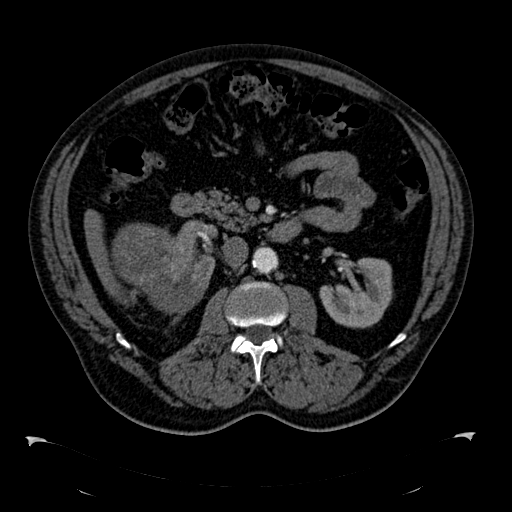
Picture 1: Contrast-enhanced CT, axial slice, soft-tissue window (W 450, L 110), mean of 3 thin slices. 441 mm wide.
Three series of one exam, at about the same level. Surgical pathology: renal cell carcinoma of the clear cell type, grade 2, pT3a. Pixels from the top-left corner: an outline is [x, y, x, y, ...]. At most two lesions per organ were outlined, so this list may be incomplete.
A right renal mass is seen (93 × 65 mm, averaging 45 HU); outline [131, 223, 147, 224, 170, 234, 187, 247, 214, 258, 214, 266, 205, 292, 194, 307, 181, 312, 161, 310, 152, 305, 139, 285, 117, 273, 112, 258, 112, 245, 120, 227].
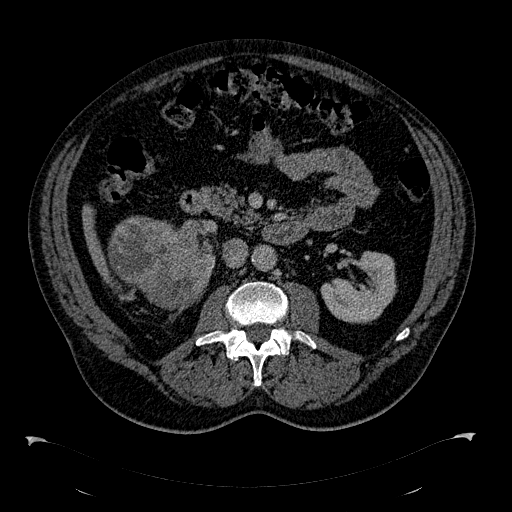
Picture 2: Contrast-enhanced CT, axial slice, soft-tissue window (W 450, L 110). 441 mm wide.
A right renal mass is seen (96 × 71 mm, averaging 60 HU); outline [143, 216, 162, 221, 174, 231, 181, 228, 188, 229, 196, 236, 200, 244, 210, 243, 212, 250, 209, 257, 207, 282, 199, 299, 181, 308, 162, 308, 150, 301, 133, 284, 122, 279, 113, 269, 108, 252, 113, 231, 118, 222, 127, 217].
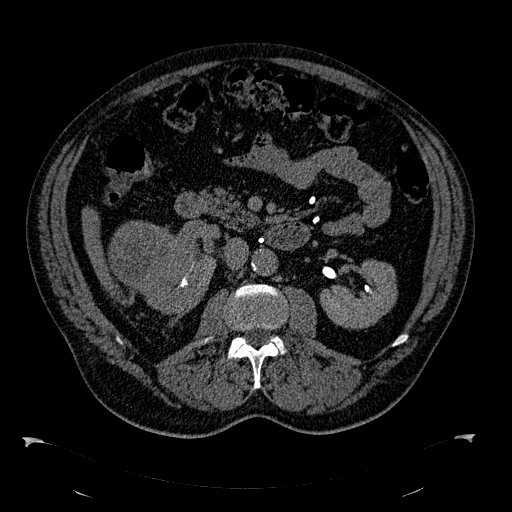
Picture 3: Axial slice of a delayed-phase CT, soft-tissue window (W 450, L 110). 438 mm wide.
A right renal mass is seen (93 × 67 mm, about 55 HU); outline [133, 221, 152, 224, 165, 230, 188, 250, 213, 258, 213, 271, 208, 285, 193, 308, 179, 313, 159, 311, 149, 306, 146, 297, 135, 286, 117, 277, 109, 263, 109, 250, 115, 232, 122, 225].
Mean attenuation of the right renal mass: 45 HU on picture 1, 60 HU on picture 2 and 55 HU on picture 3 (delayed phase).